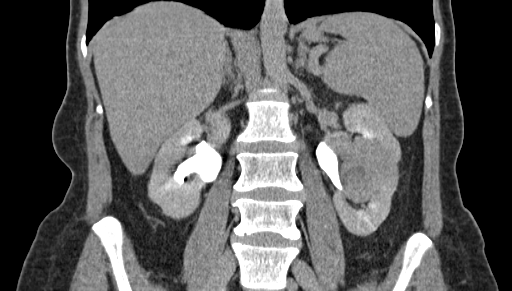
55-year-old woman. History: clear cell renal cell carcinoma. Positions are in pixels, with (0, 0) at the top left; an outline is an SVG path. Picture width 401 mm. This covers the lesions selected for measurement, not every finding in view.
Tumor in the left kidney: 5.1 × 4.0 cm, about 60 HU; outline M372 137L393 157V166L375 197L355 199L343 187L339 175L340 160L353 142Z.
Coronal reformat of a contrast-enhanced CT (delayed phase), soft-tissue window (W 400, L 40).